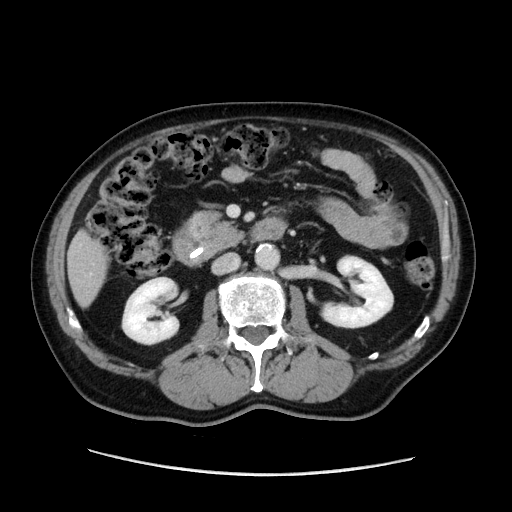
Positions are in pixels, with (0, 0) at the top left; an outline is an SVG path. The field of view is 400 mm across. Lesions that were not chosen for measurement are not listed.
FINDINGS: Tumor in the head of the pancreas: 22 mm in long axis; outline M193 213H203L205 218V229L202 237L198 239H195L191 234L189 227V219L191 214Z.
IMPRESSION: Pathology of the tumor in the head of the pancreas: ductal adenocarcinoma of the pancreas.
Contrast-enhanced CT, axial slice, soft-tissue window.